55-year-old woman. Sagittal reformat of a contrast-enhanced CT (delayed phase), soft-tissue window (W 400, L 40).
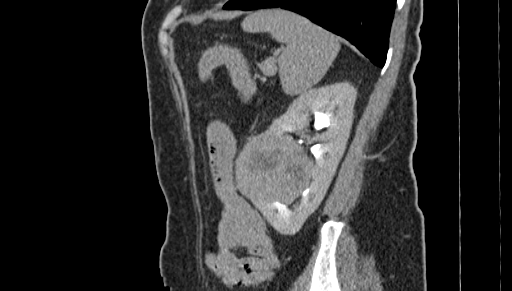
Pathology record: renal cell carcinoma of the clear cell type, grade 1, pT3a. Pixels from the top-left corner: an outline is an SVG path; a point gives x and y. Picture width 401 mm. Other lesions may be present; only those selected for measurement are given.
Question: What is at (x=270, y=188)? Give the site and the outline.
Answer: Mass in the left kidney, 61 × 55 mm, mean 60 HU; outline M263 134H275L296 143L309 160L300 188L292 199L257 201L248 198L237 187L235 160L249 140Z.